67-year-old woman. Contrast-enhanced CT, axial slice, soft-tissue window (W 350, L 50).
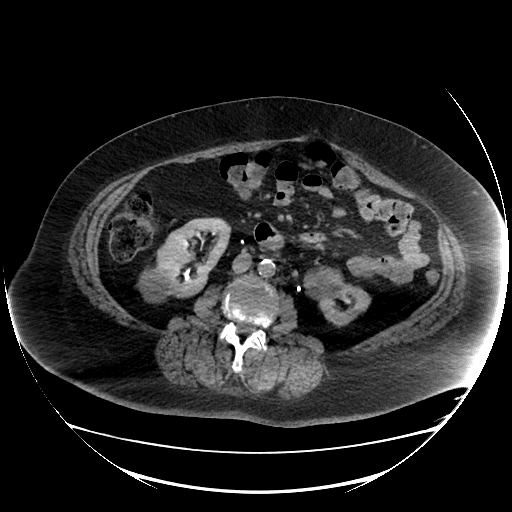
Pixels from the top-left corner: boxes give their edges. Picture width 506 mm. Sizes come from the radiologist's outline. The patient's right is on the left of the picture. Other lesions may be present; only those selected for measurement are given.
- Mass in the right kidney: 38 × 32 mm, averaging 20 HU; box (left=137, top=268, right=171, bottom=303)
- Mass in the left kidney: 43 mm in long axis, mean 20 HU; box (left=302, top=265, right=345, bottom=300)
Tissue diagnosis of the mass in the left kidney: clear cell RCC.